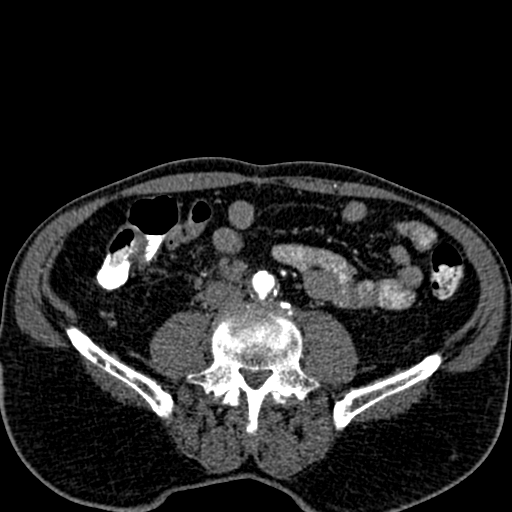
Contrast-enhanced CT (arterial phase), axial slice, soft-tissue window (W 450, L 110).
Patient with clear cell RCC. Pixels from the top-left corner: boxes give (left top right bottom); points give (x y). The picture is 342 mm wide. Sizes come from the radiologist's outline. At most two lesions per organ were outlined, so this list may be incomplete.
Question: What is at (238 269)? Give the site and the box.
Answer: Para-aortic lymph node, 15 mm in short axis; box (217 258 245 281).